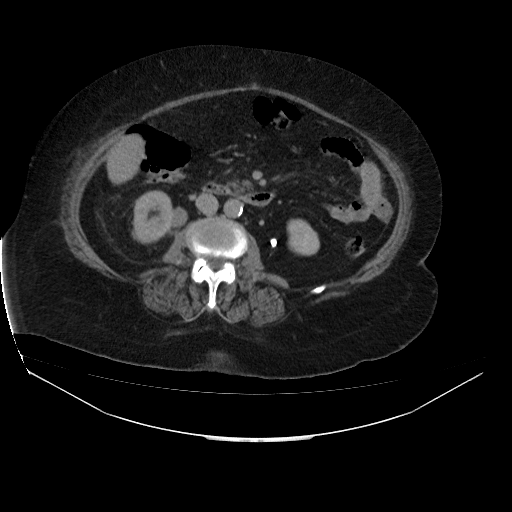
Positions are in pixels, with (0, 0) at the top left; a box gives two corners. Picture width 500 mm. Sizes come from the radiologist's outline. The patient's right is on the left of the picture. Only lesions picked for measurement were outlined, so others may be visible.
FINDINGS: Outer part of the outlined region in the right kidney: 19 × 9 mm; box x1=134 y1=230 x2=149 y2=243.
CT, axial slice, soft-tissue window (W 400, L 50).